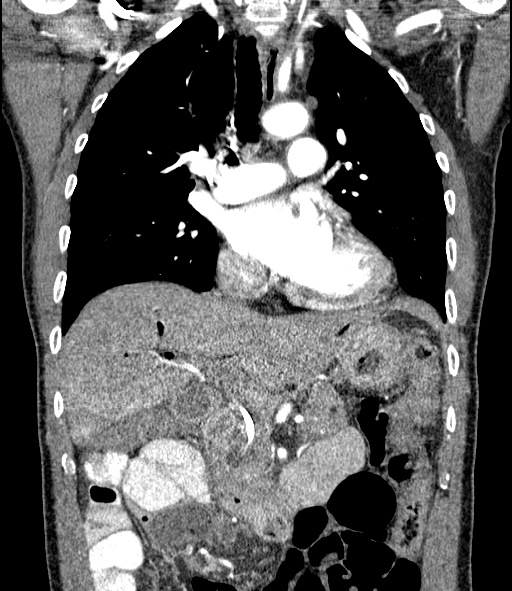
TECHNIQUE: Contrast-enhanced CT, coronal reformat, soft-tissue window (W 350, L 50).
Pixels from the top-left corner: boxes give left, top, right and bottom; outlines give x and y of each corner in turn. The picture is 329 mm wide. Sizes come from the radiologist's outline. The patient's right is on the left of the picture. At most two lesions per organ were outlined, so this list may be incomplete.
FINDINGS:
1. Pancreatic mass (part 1 of 2): 42 × 31 mm, mean 70 HU; <outline>215 445 270 445 274 460 273 473 266 477 265 483 259 487 245 488 220 471 217 463 219 453</outline>.
2. The picture shows a pancreatic mass (part 2 of 2), 7 × 2 mm; <box>248 490 258 492</box>.